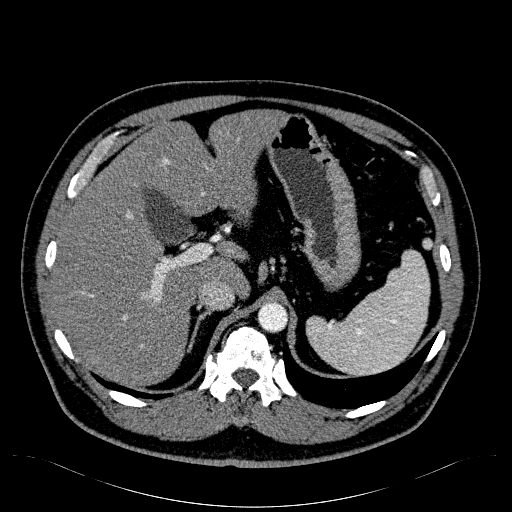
TECHNIQUE: Contrast-enhanced CT, axial slice, soft-tissue window (W 300, L 70).
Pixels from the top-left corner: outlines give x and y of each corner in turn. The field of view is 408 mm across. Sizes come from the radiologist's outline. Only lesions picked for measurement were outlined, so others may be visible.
FINDINGS: Lymph node: 15 mm in short axis, averaging 70 HU; <outline>227 242 237 243 246 252 244 261 235 262 218 255 218 245</outline>.